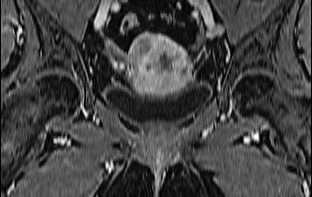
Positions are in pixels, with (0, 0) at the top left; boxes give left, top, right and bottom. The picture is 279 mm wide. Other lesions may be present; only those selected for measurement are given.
The uterus (wall and tumor together) is seen (66 × 58 mm); <box>127 31 194 95</box>. A left iliac lymph node is seen (9 mm in short axis); <box>215 22 224 35</box>.
Tissue diagnosis of the tumor in the uterus: endometrioid adenocarcinoma of the endometrium.
Coronal reformat of a post-contrast fat-suppressed T1-weighted MRI.